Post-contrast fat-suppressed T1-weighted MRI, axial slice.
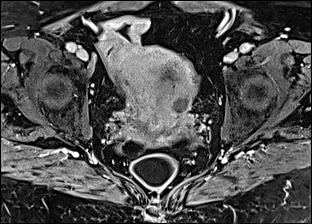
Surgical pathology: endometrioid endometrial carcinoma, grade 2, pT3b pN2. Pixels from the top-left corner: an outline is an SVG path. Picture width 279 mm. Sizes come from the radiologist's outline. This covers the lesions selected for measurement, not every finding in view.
- Uterus with the tumor inside it: 82 × 65 mm; outline M131 45L157 46L175 53L190 63L196 75L198 88L188 110L181 120L168 126L157 127L146 122L136 114L116 74V61L120 50Z